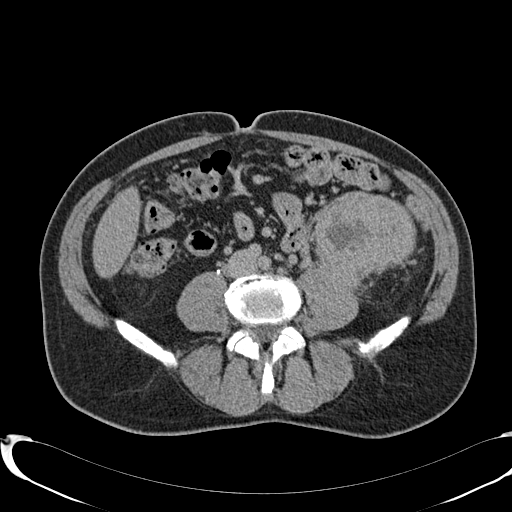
Contrast-enhanced CT (delayed phase), axial slice, soft-tissue window (W 400, L 40), mean of 3 thin slices.
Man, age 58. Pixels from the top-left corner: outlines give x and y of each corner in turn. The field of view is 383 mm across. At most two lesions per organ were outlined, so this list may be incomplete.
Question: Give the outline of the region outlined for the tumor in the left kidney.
Answer: <outline>355 192 387 199 409 214 414 228 414 247 403 263 390 268 354 270 336 266 325 260 319 252 316 223 320 211 333 198</outline>, 76 × 59 mm, about 65 HU.
The tumor in the left kidney proved to be clear cell renal cell carcinoma.